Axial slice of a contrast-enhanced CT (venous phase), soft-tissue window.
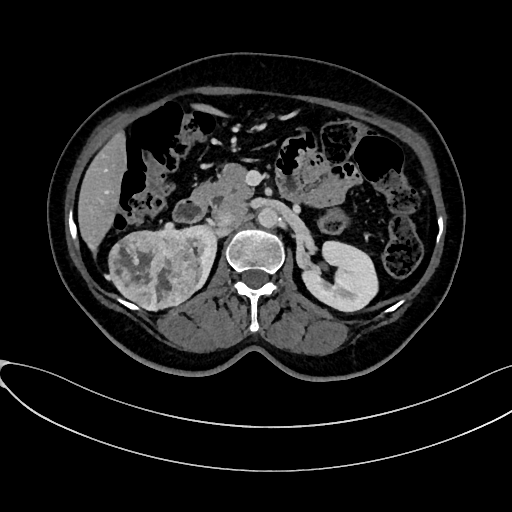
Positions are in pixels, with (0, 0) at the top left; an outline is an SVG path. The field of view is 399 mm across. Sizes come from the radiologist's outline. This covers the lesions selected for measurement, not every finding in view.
- Mass in the right kidney: 72 mm in long axis; outline M139 231L183 238L194 258L193 290L182 301L160 309L151 310L124 296L112 280L108 262L113 245L127 235Z
The mass in the right kidney proved to be clear cell RCC.